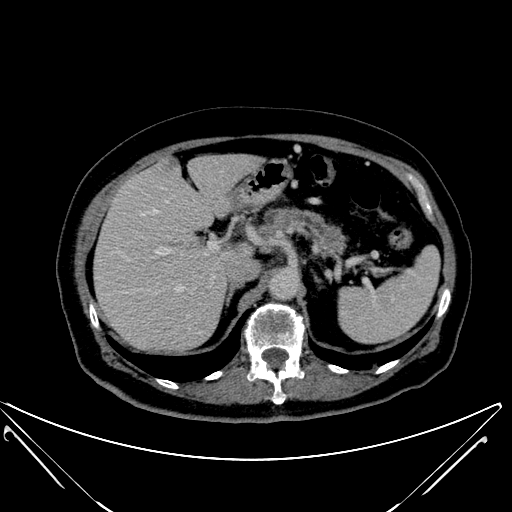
Picture 1: Contrast-enhanced CT, axial slice, soft-tissue window (W 300, L 70), mean of 3 thin slices.
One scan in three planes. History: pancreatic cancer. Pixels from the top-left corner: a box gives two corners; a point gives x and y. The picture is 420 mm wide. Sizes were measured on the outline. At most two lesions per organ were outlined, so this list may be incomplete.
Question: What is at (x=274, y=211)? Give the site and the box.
Answer: Region outlined for the mass in the pancreas; box x1=264 y1=208 x2=278 y2=224.
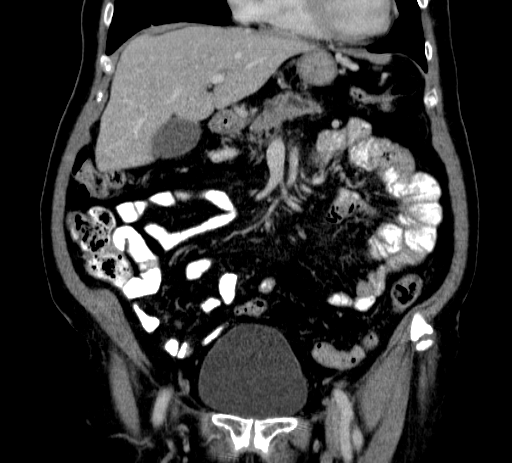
Picture 2: Coronal reformat of a contrast-enhanced CT, soft-tissue window.
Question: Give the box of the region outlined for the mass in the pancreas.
Answer: Box x1=264 y1=99 x2=278 y2=114.
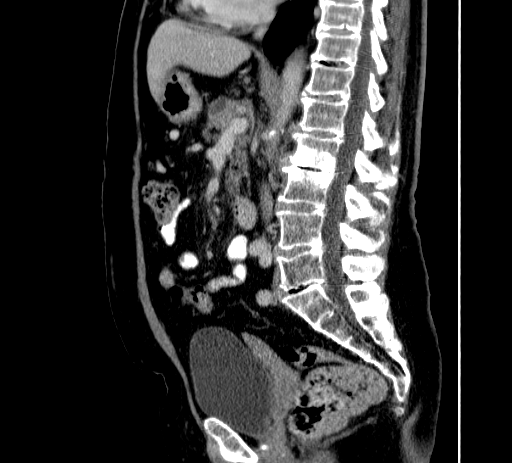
Picture 3: Contrast-enhanced CT, sagittal reformat, soft-tissue window.
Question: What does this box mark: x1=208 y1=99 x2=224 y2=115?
Answer: Region outlined for the mass in the pancreas.